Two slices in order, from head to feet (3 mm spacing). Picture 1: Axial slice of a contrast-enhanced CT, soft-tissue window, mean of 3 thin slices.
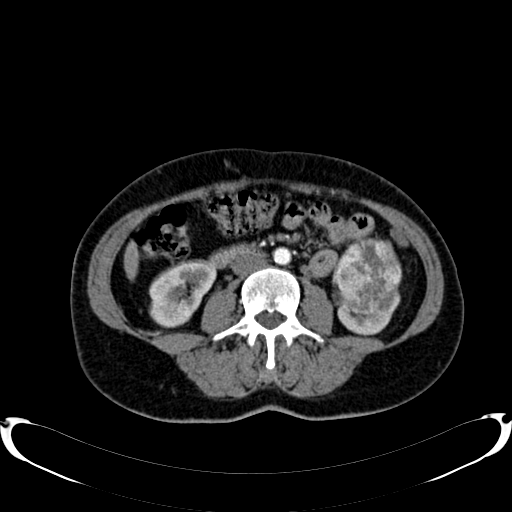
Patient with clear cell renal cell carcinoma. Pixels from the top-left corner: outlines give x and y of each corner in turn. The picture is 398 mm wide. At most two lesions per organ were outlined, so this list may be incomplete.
A mass in the left kidney is seen (60 × 48 mm); <outline>380 239 393 250 400 277 397 284 367 311 356 312 351 310 338 287 337 270 342 255 353 242</outline>.
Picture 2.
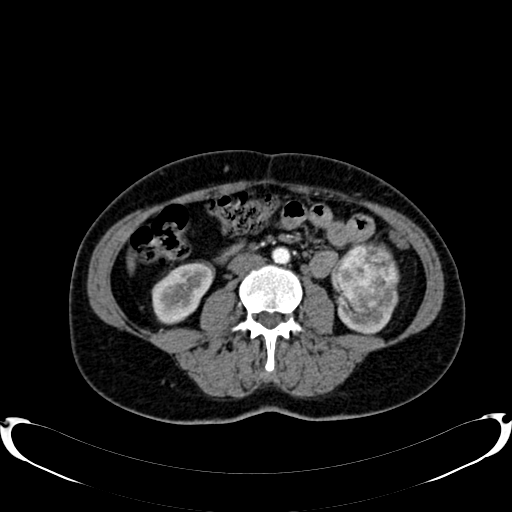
Mass in the left kidney: 54 mm in long axis; <outline>375 243 392 255 396 278 391 288 369 309 357 310 353 308 340 287 339 272 346 255 353 246</outline>.